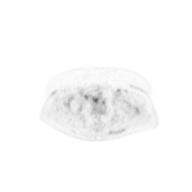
PET, axial slice, inverted gray scale from SUV 0 to 10.
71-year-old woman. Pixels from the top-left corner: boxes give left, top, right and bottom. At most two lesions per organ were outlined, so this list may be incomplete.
[{"finding": "uterine tumor", "details": "mean SUV about 5", "box": "<box>93 98 98 103</box>"}]
Pathology of the uterine tumor: endometrial carcinoma, endometrioid type.